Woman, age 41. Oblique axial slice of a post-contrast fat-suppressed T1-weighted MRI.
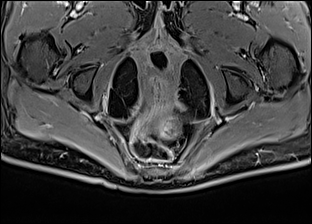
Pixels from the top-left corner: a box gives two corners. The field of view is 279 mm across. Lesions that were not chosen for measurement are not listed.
The outer part of the uterus is seen (20 mm in long axis); box x1=159 y1=120 x2=180 y2=140.